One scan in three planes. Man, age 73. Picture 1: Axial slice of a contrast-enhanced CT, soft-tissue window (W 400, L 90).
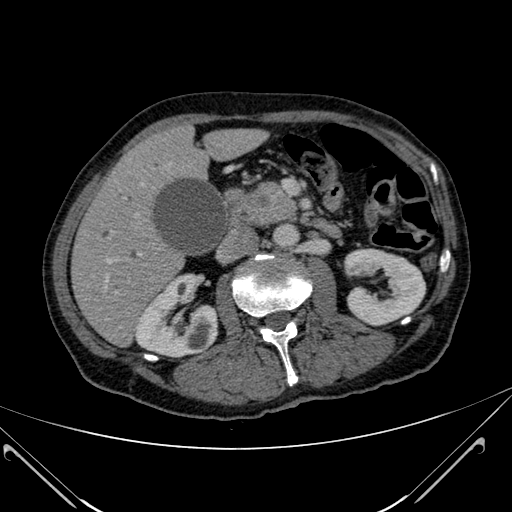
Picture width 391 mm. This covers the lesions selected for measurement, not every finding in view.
- Pancreatic head mass: 15 mm in long axis, averaging 65 HU
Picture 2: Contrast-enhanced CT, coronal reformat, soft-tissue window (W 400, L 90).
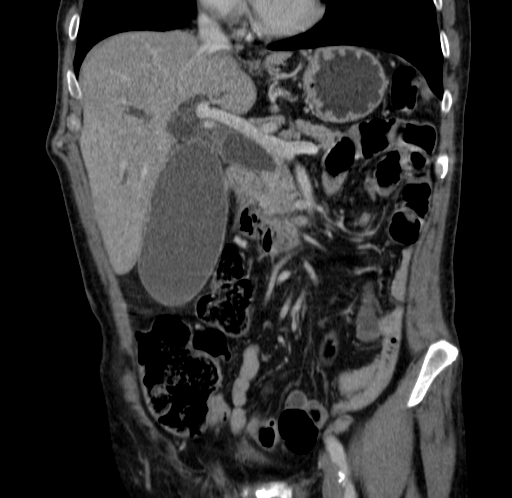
- Pancreatic head mass: 13 × 12 mm, about 70 HU
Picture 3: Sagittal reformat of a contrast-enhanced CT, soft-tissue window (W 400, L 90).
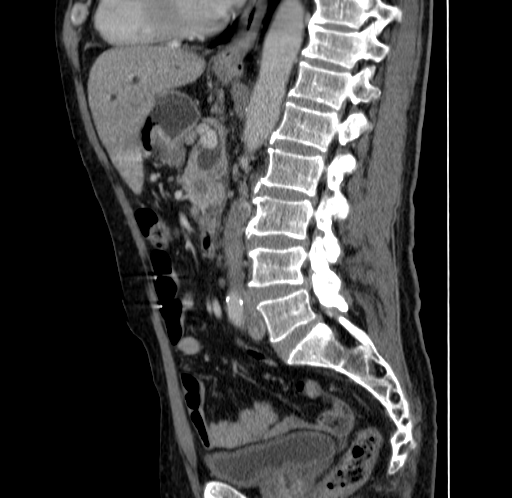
- Pancreatic head mass: 16 × 12 mm, about 60 HU
Over the whole scan the pancreatic head mass measures 15 × 14 × 15 mm (long axis, short axis, height), about 1.3 mL.
The pancreatic head mass proved to be ductal adenocarcinoma of the pancreas.